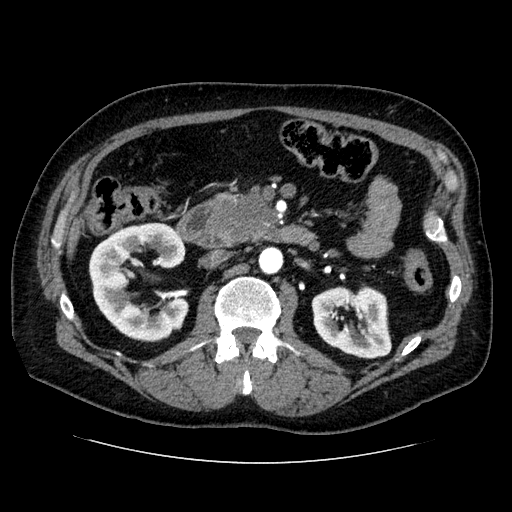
Picture 1: Arterial-phase CT, axial slice, soft-tissue window (W 350, L 50).
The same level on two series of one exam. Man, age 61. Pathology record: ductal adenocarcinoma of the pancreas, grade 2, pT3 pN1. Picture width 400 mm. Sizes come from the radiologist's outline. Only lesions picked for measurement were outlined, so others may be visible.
Selected for measurement: A tumor in the head of the pancreas is seen (4.8 × 2.7 cm, averaging 40 HU).
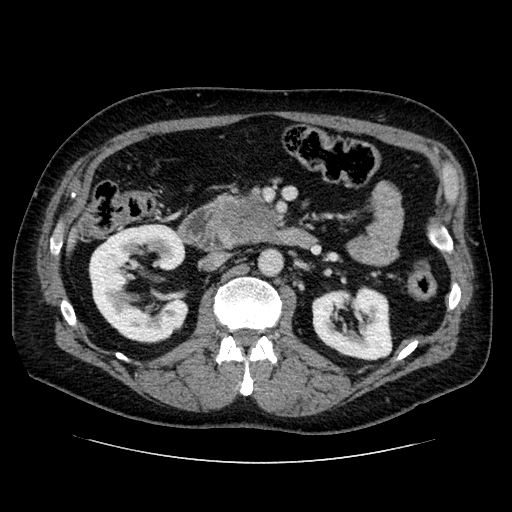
Picture 2: Axial slice of a venous-phase CT, soft-tissue window (W 350, L 50).
The picture shows a tumor in the head of the pancreas, 4.8 × 2.7 cm, about 50 HU.
Mean attenuation of the tumor in the head of the pancreas: 40 HU on picture 1 (arterial phase) and 50 HU on picture 2 (venous phase).